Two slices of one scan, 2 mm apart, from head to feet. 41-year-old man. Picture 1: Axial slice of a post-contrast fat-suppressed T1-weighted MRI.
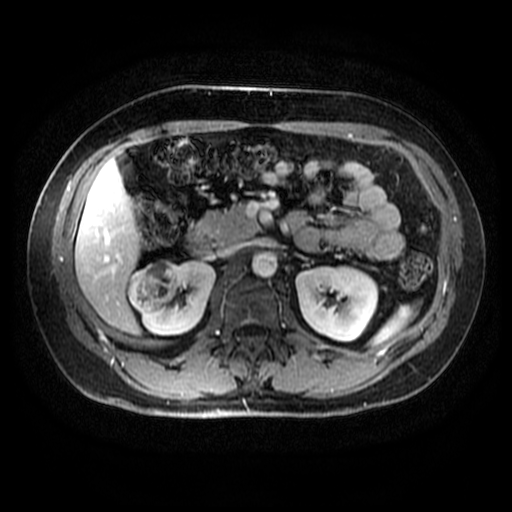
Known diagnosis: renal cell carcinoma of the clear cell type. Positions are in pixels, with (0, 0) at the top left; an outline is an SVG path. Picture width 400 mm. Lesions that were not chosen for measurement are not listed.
- Mass in the right kidney: 44 mm in long axis; outline M158 260L169 262L174 268L175 290L172 295L163 303L147 310H141L134 307L129 296V288L133 274Z
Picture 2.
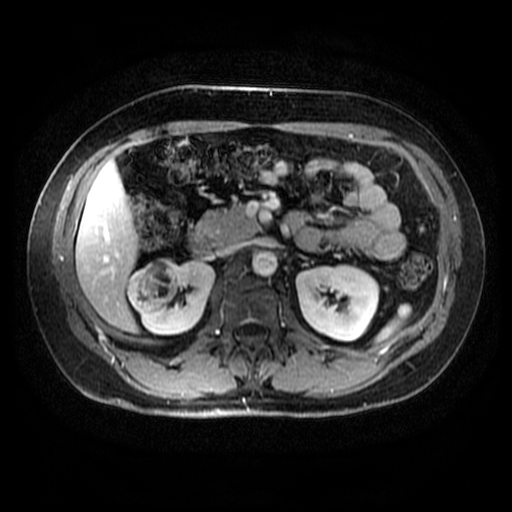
- Mass in the right kidney: 45 × 35 mm; outline M158 259L170 261L174 267L176 290L172 298L150 310L137 308L129 293V283L133 273Z